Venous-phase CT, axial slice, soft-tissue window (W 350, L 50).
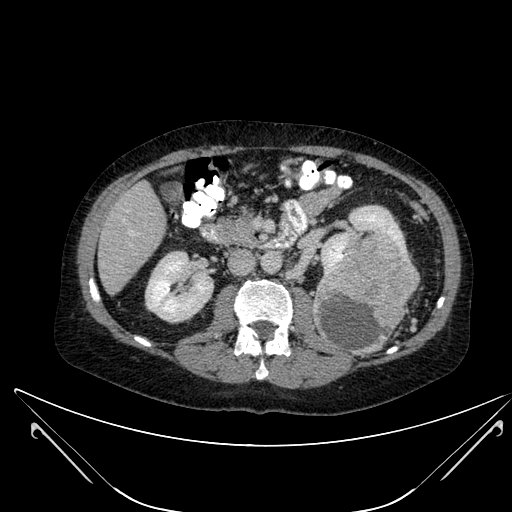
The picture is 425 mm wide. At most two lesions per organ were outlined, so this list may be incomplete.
The picture shows a mass in the left kidney, 105 × 74 mm, mean 70 HU.
Tissue diagnosis of the mass in the left kidney: clear cell RCC.